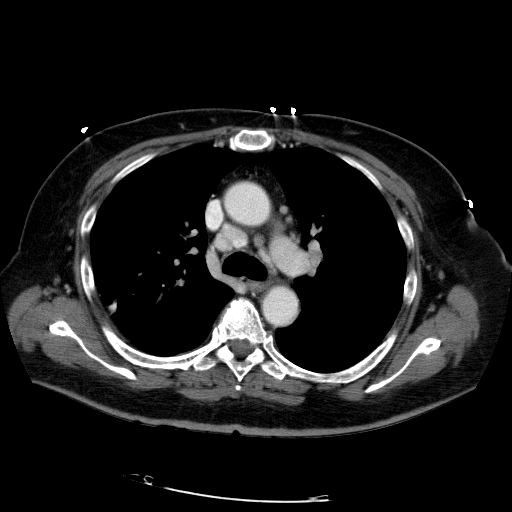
Picture 1: Axial slice of a contrast-enhanced CT through the chest, soft-tissue window, mean of 3 thin slices.
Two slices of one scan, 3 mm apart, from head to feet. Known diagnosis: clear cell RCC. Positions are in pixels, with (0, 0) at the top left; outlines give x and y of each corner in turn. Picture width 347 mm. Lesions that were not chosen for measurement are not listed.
- Mediastinal lymph node: 20 mm in short axis; <outline>225 222 228 222 234 227 241 230 247 237 247 242 245 245 226 251 218 250 214 244 214 239 222 224</outline>
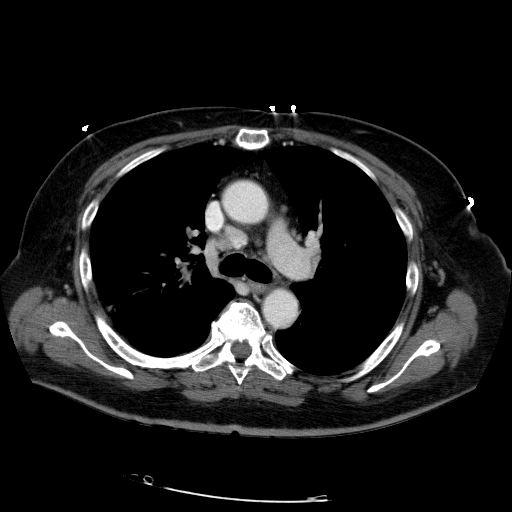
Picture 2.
- Mediastinal lymph node: 17 mm in short axis; <outline>230 225 246 233 247 239 244 246 225 250 219 249 217 241 225 226</outline>